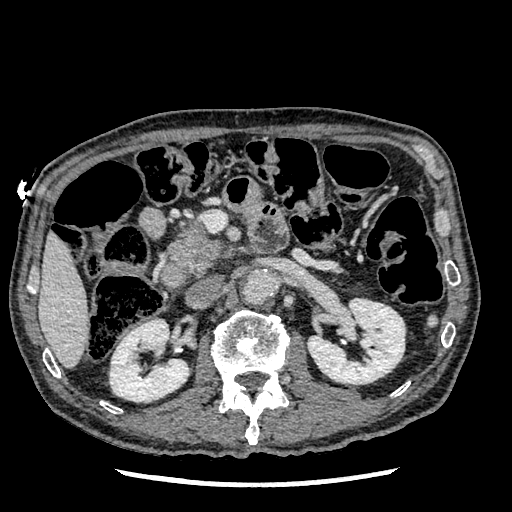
Axial slice of a contrast-enhanced CT (venous phase), soft-tissue window.
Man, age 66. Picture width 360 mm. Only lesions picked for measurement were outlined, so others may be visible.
A pancreatic head mass is seen (30 mm in long axis).
Tissue diagnosis of the pancreatic head mass: ductal adenocarcinoma of the pancreas.